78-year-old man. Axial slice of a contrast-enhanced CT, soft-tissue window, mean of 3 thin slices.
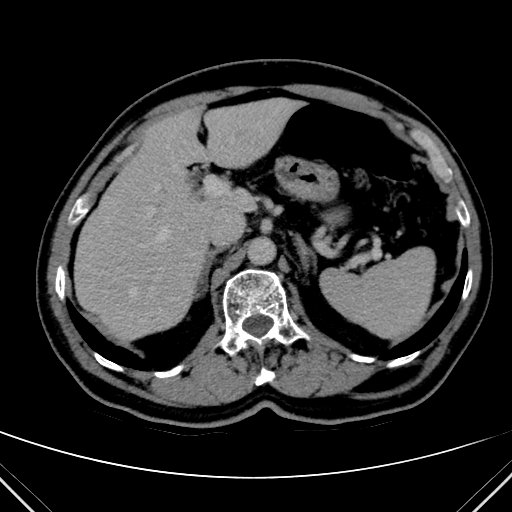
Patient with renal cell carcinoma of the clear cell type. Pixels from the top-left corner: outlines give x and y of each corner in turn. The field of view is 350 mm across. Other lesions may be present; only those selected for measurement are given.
- Lesion in the right adrenal gland: 20 mm in long axis; <outline>204 273 207 276 208 280 207 290 201 299 196 300 194 298 194 294 197 281 200 274</outline>